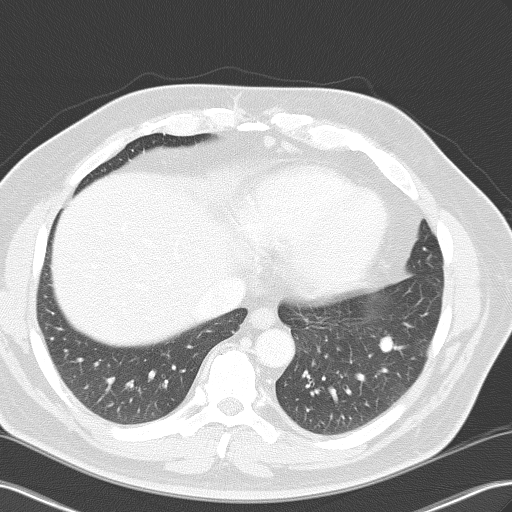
Picture 1: CT, axial slice through the chest, lung window (W 1500, L −600).
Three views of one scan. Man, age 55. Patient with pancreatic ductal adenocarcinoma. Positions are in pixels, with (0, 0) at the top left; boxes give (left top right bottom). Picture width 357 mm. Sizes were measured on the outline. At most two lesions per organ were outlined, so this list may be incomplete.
[{"finding": "lesion in the left lung", "details": "1.2 × 1.1 cm", "box": "(379 336 393 352)"}]
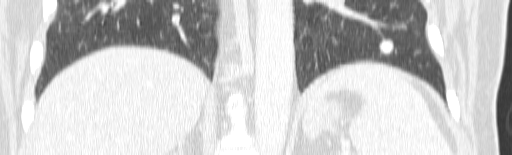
Picture 2: CT, coronal reformat, lung window (W 1500, L −600).
[{"finding": "lesion in the left lung", "details": "1.3 × 1.1 cm", "box": "(379 39 393 55)"}]
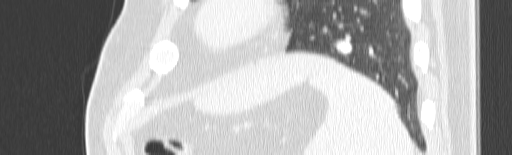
Picture 3: Sagittal reformat of a CT, lung window (W 1500, L −600).
[{"finding": "lesion in the left lung", "details": "1.4 cm in long axis", "box": "(335 39 352 55)"}]
In three dimensions the lesion in the left lung is 1.2 × 1.1 cm across and 1.2 cm from top to bottom, with a volume near 0.8 mL.